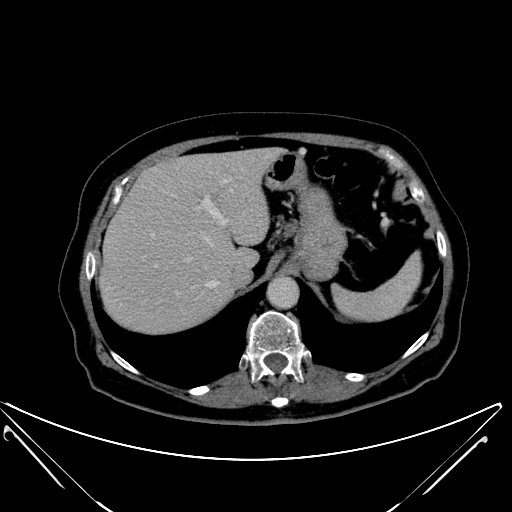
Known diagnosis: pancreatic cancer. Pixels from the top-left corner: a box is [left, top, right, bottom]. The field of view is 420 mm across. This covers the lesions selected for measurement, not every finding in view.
FINDINGS: A perigastric lymph node is seen (10 mm in short axis); box [284, 223, 297, 237].
Axial slice of a contrast-enhanced CT, soft-tissue window (W 300, L 70), mean of 3 thin slices.